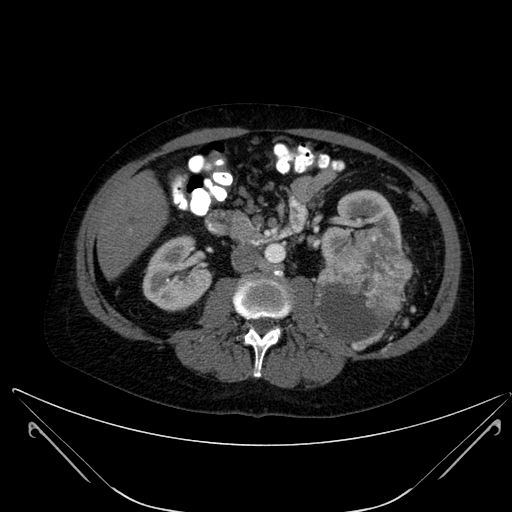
Picture 1: Contrast-enhanced CT, axial slice, soft-tissue window (W 450, L 110), mean of 3 thin slices.
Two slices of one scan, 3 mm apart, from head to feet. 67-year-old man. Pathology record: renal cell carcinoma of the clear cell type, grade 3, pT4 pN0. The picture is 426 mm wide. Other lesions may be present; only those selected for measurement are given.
- Tumor in the left kidney: 99 mm in long axis
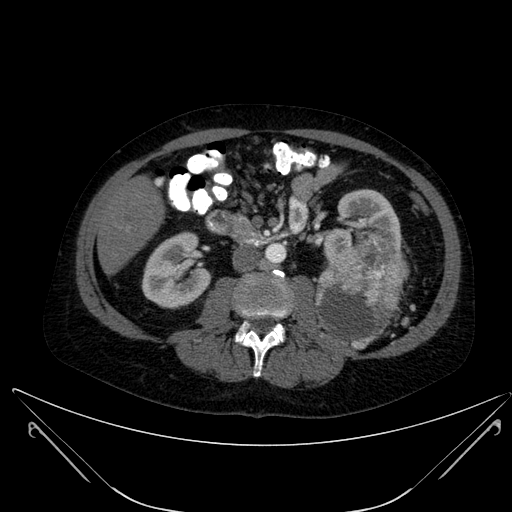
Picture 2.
- Tumor in the left kidney: 94 mm in long axis